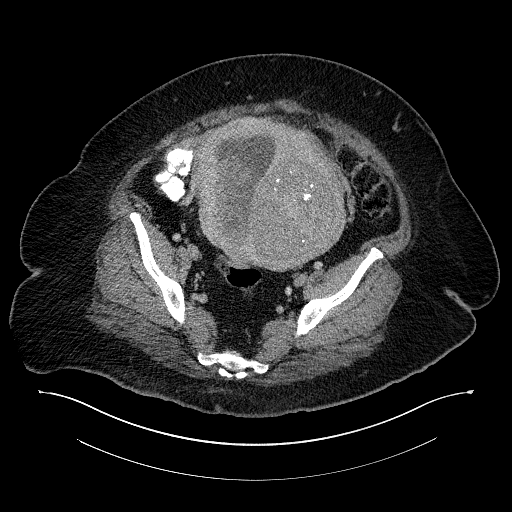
Picture 1: Contrast-enhanced CT, axial slice, soft-tissue window (W 350, L 50).
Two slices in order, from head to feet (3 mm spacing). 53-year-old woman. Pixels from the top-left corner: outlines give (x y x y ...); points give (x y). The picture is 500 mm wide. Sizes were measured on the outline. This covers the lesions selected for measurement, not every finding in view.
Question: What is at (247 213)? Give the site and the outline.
Answer: Uterus with the tumor inside it, 16.3 cm in long axis, averaging 70 HU; outline (249 117 268 120 303 134 319 147 337 174 344 204 341 233 328 250 291 269 274 270 253 264 233 266 200 226 199 164 202 148 210 132 235 119).
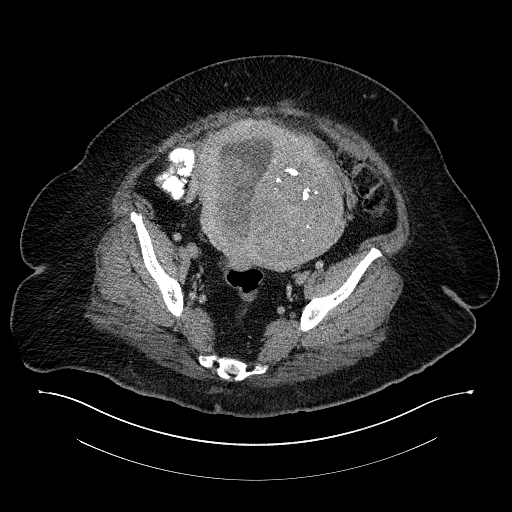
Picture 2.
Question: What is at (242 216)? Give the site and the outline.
Answer: Uterus with the tumor inside it, 16.2 × 14.2 cm, mean 75 HU; outline (242 119 267 122 309 140 330 163 340 183 344 222 338 240 312 259 283 271 272 271 258 264 239 269 231 268 226 256 202 230 202 202 198 189 199 157 209 136).
Tissue diagnosis of the tumor in the uterus: endometrial carcinoma, endometrioid type.